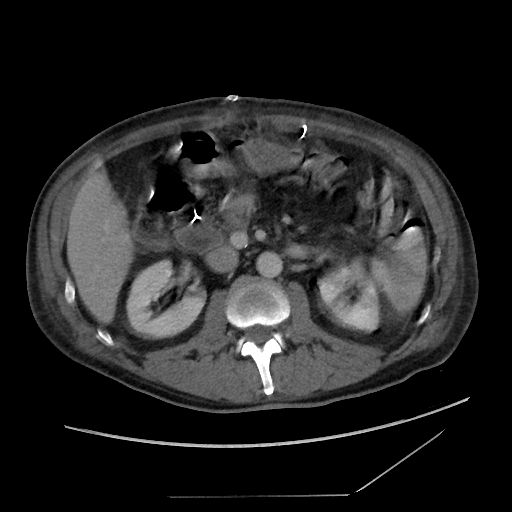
Picture 1: Axial slice of a contrast-enhanced CT, soft-tissue window (W 450, L 110).
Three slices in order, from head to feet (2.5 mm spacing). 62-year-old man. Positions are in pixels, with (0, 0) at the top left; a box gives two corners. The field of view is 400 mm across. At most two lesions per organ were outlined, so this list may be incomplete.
FINDINGS: A tumor in the pancreas is seen (33 × 24 mm); box x1=223 y1=193 x2=252 y2=229.
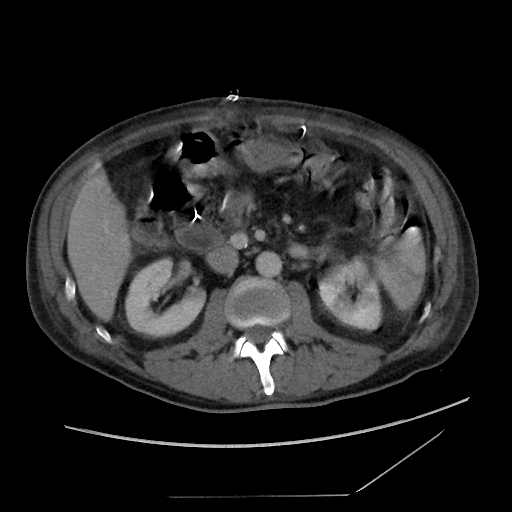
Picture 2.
FINDINGS: The picture shows a tumor in the pancreas, 25 mm in long axis; box x1=225 y1=191 x2=253 y2=217.
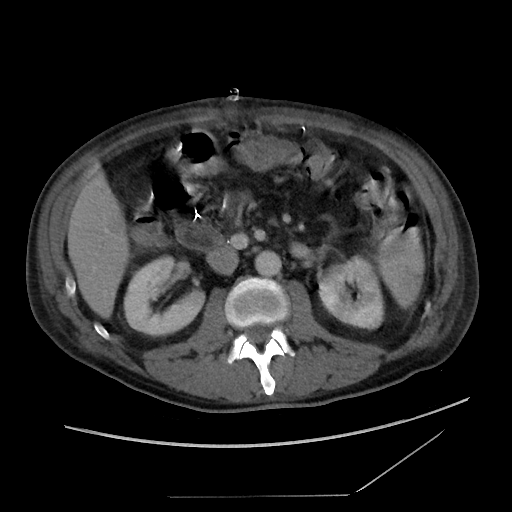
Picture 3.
FINDINGS: Edge of the tumor in the pancreas: 25 mm in long axis; box x1=227 y1=191 x2=251 y2=215.
IMPRESSION: Pathology of the tumor in the pancreas: ductal adenocarcinoma of the pancreas.